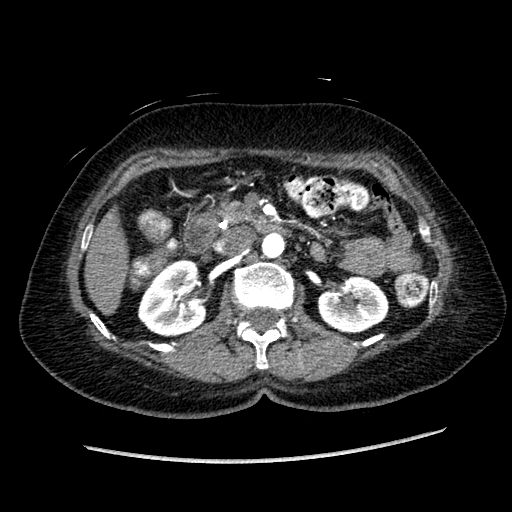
Picture 1: Axial slice of a contrast-enhanced CT, soft-tissue window (W 350, L 50).
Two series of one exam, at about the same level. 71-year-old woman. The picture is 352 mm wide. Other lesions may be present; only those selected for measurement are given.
- Tumor in the head of the pancreas: 21 mm in long axis, averaging 75 HU
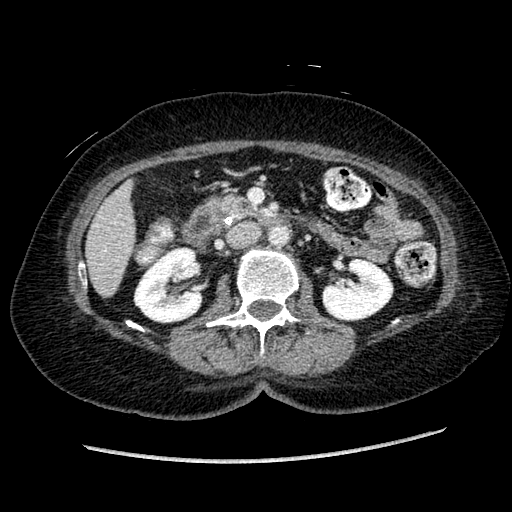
Picture 2: Venous-phase CT, axial slice, soft-tissue window (W 350, L 50).
- Tumor in the head of the pancreas: 23 × 15 mm, averaging 100 HU
The tumor in the head of the pancreas measures 75 HU on picture 1 and 100 HU on picture 2 (venous phase).
Pathology of the tumor in the head of the pancreas: ductal adenocarcinoma of the pancreas.